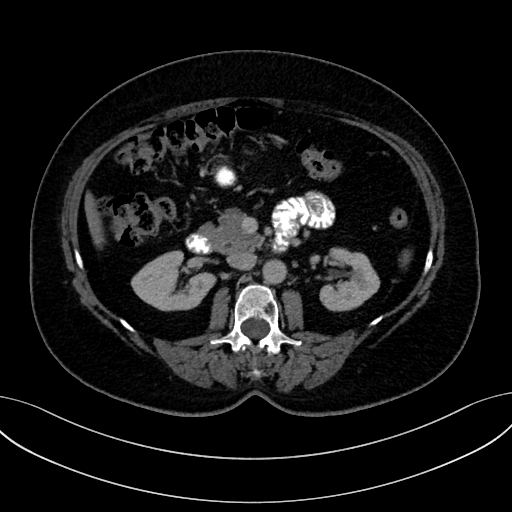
Axial slice of a venous-phase CT, soft-tissue window, mean of 3 thin slices.
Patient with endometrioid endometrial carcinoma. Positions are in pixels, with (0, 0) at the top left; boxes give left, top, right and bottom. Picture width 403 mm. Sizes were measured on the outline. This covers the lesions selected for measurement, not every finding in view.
Measured lesion: The picture shows a lesion in the spine, 11 × 9 mm; <box>263 302 274 315</box>.